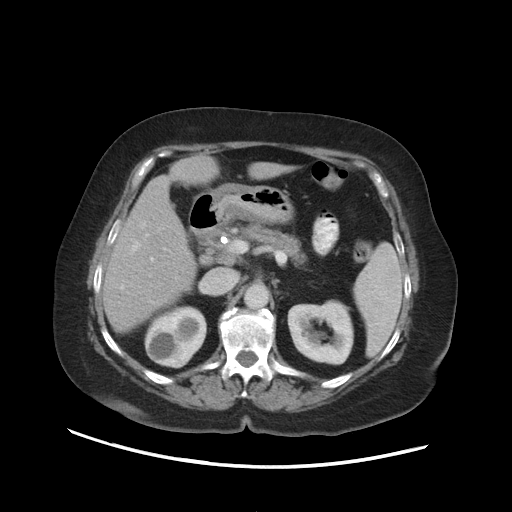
Picture 1: Axial slice of a contrast-enhanced CT, soft-tissue window (W 400, L 40).
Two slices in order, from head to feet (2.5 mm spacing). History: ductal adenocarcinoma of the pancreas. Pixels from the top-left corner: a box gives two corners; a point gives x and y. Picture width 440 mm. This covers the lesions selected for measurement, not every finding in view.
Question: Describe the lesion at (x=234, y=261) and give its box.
Answer: Retroperitoneal lymph node, 0.9 cm in short axis, averaging 75 HU; box x1=215 y1=254 x2=236 y2=266.
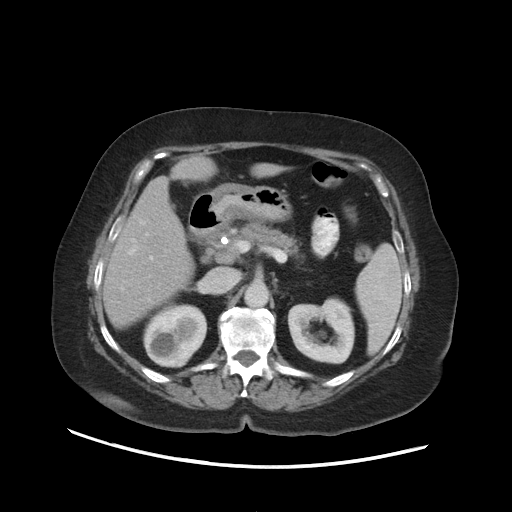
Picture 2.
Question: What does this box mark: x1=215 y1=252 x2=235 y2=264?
Answer: Retroperitoneal lymph node, 1.9 × 1.1 cm, about 80 HU.